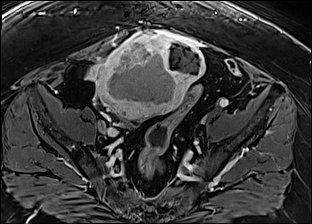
Axial slice of a post-contrast fat-suppressed T1-weighted MRI.
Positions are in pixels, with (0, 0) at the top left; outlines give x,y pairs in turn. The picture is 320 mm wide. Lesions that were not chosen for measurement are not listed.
- Uterus (wall and tumor together): 124 × 88 mm; outline (140,31,168,31,200,50,205,63,204,72,191,83,180,103,172,110,128,129,112,125,93,104,100,66,114,50)
Pathology of the tumor in the uterus: endometrial carcinoma, endometrioid type.